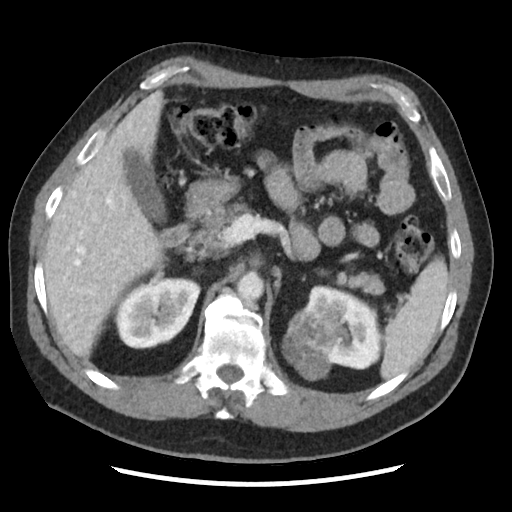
Picture 1: Venous-phase CT, axial slice, soft-tissue window.
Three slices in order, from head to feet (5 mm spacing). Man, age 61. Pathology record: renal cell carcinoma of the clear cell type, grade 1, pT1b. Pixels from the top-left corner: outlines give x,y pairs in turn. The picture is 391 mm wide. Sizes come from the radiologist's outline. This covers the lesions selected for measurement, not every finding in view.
Measured lesion: Tumor in the left kidney: 5.4 × 4.3 cm; outline (298,312,323,317,334,330,333,344,328,353,330,368,326,376,319,379,306,379,283,356,282,338,290,319).
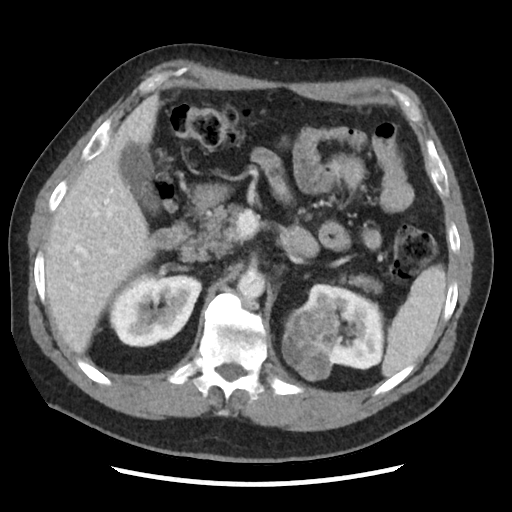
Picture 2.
The picture shows a tumor in the left kidney, 5.8 cm in long axis; outline (291,310,318,311,333,324,335,339,329,355,330,370,322,379,307,380,283,356,284,322).
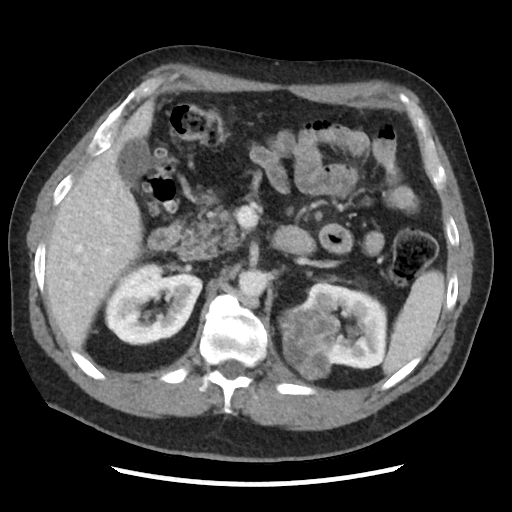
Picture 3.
The picture shows a tumor in the left kidney, 6.0 × 4.6 cm; outline (297,306,312,306,326,312,333,320,335,335,330,366,326,376,308,379,287,361,283,352,283,337,277,318,280,312).